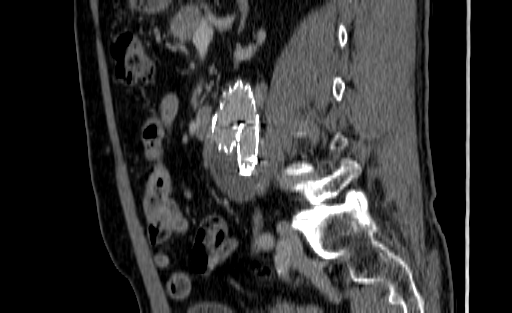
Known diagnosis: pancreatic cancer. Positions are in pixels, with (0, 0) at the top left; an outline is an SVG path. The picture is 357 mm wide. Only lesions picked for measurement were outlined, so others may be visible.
FINDINGS: Outlined region in the pancreas: 28 × 18 mm, about 75 HU; outline M185 6H196L197 10L199 13L196 16L199 19L193 21L195 30L189 39L185 42H180L173 36V32L170 30V23L174 15Z.
CT, sagittal reformat, soft-tissue window (W 450, L 110).